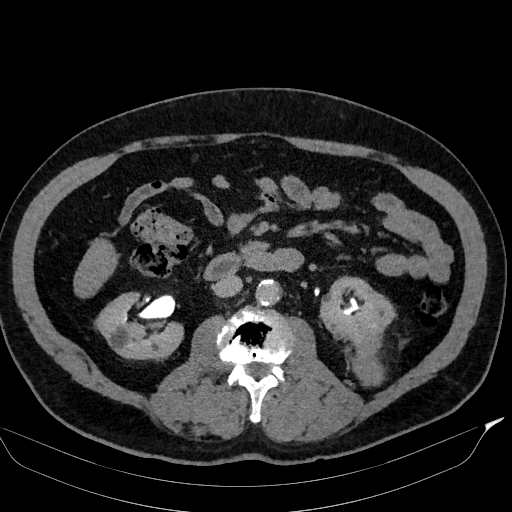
Picture 1: Contrast-enhanced CT (delayed phase), axial slice, soft-tissue window.
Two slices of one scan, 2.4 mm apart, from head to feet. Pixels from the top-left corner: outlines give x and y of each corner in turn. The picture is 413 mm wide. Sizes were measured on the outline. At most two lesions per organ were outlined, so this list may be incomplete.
A tumor in the left kidney is seen (57 mm in long axis); <outline>365 317 377 319 382 326 378 358 384 371 383 380 375 386 361 383 352 366 356 352 352 332 357 321</outline>.
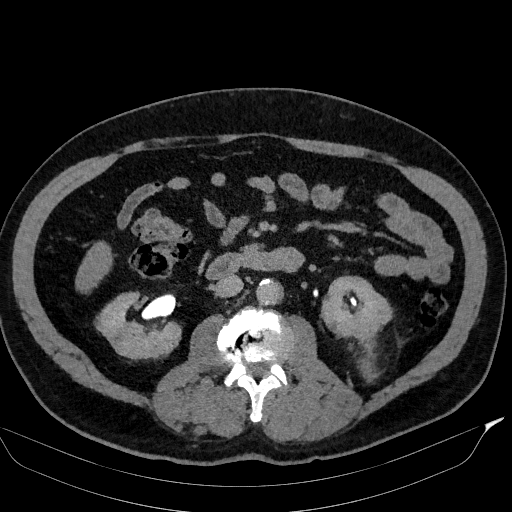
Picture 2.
Edge of the tumor in the left kidney: 47 × 15 mm; <outline>364 325 373 329 376 341 373 353 378 373 376 378 370 382 365 381 358 366 359 360 366 352 358 337 359 329</outline>.
The tumor in the left kidney proved to be clear cell RCC.